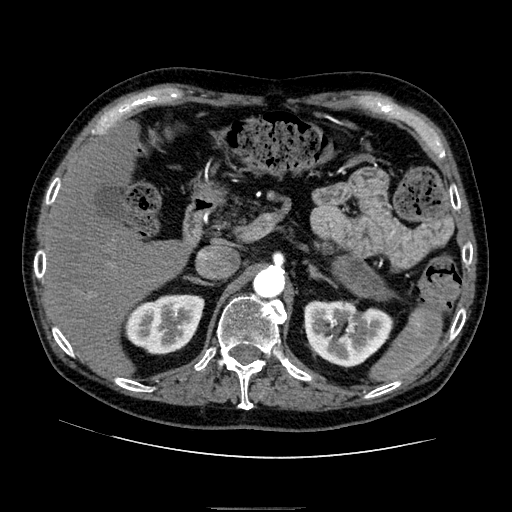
Picture 1: Arterial-phase CT, axial slice, soft-tissue window (W 360, L 60).
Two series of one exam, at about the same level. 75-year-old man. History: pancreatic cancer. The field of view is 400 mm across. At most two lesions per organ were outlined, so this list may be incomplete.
FINDINGS: A tumor in the pancreas is seen (6.1 × 2.6 cm, about 30 HU).
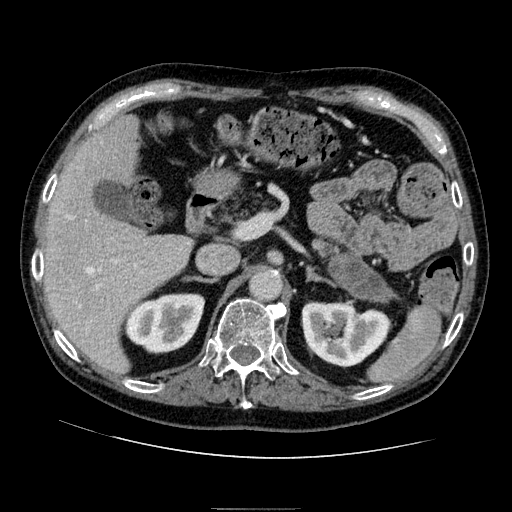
Picture 2: Venous-phase CT, axial slice, soft-tissue window (W 360, L 60).
FINDINGS: The picture shows a tumor in the pancreas, 6.7 cm in long axis, about 40 HU.
The tumor in the pancreas measures 30 HU on picture 1 (arterial phase) and 40 HU on picture 2 (venous phase).